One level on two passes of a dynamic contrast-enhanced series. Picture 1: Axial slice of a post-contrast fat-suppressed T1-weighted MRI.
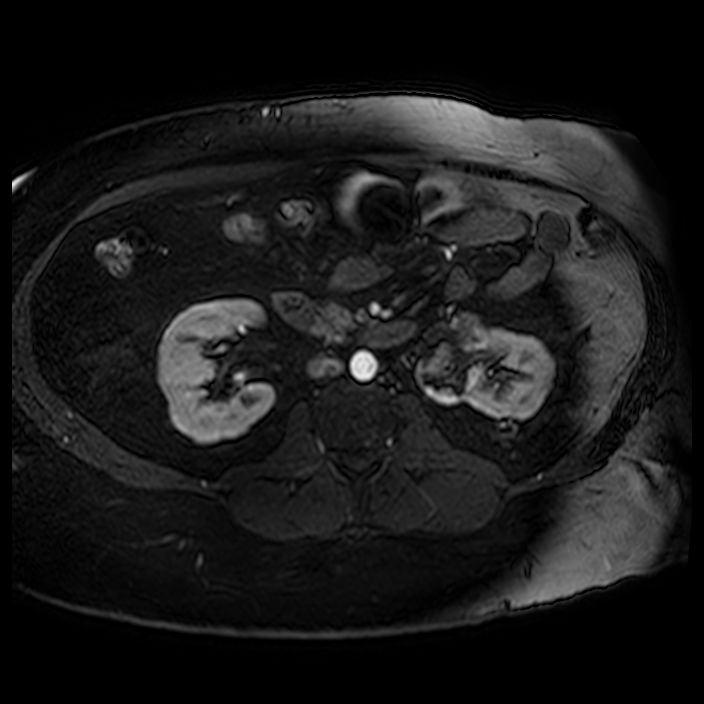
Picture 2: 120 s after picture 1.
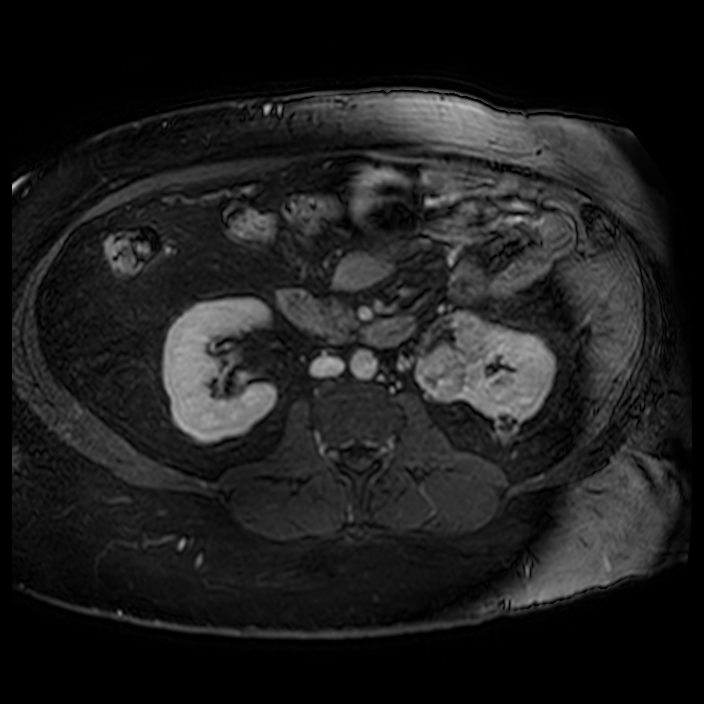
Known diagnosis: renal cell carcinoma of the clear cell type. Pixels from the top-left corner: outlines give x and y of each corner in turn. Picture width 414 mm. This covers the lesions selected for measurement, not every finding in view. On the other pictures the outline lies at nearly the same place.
A tumor in the left kidney is seen (5.5 × 3.9 cm); <outline>451 313 472 313 483 322 486 333 487 347 482 367 465 394 456 399 436 399 417 381 416 363 421 339 435 321</outline>.
Signal of the tumor in the left kidney, relative to picture 1: 1.4× on picture 2.